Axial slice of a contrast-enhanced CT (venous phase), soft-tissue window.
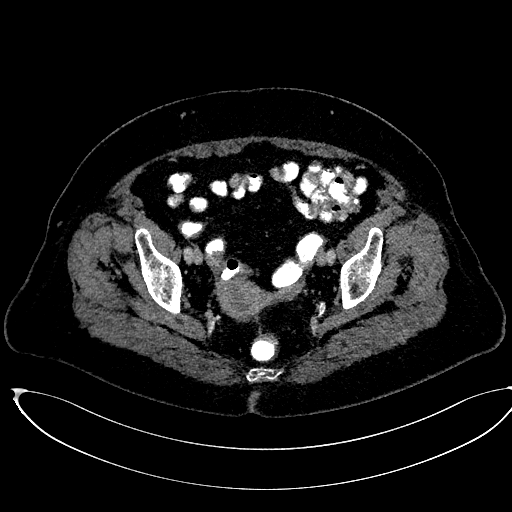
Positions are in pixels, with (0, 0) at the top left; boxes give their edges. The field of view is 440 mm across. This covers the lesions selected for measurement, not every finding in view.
- Uterine tumor: 3.2 × 2.6 cm; box (left=225, top=281, right=257, bottom=313)
The uterine tumor proved to be endometrioid adenocarcinoma of the endometrium.